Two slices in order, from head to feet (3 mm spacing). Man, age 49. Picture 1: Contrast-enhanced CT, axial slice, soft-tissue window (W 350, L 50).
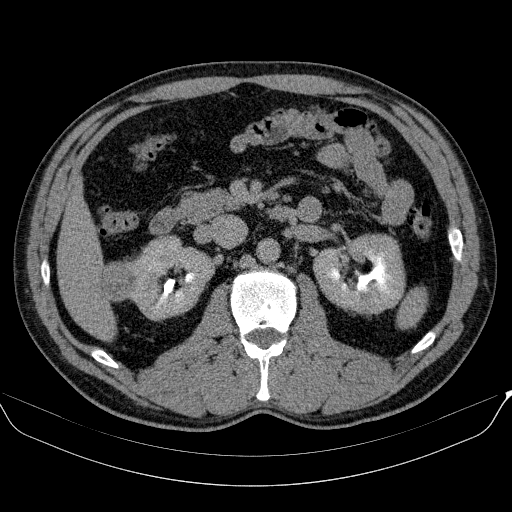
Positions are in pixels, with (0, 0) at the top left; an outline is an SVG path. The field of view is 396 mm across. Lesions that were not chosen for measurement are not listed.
- Tumor in the right kidney: 34 mm in long axis, averaging 45 HU; outline M117 259L127 261L136 275V285L126 300L120 302L108 299L102 289V274L104 266Z
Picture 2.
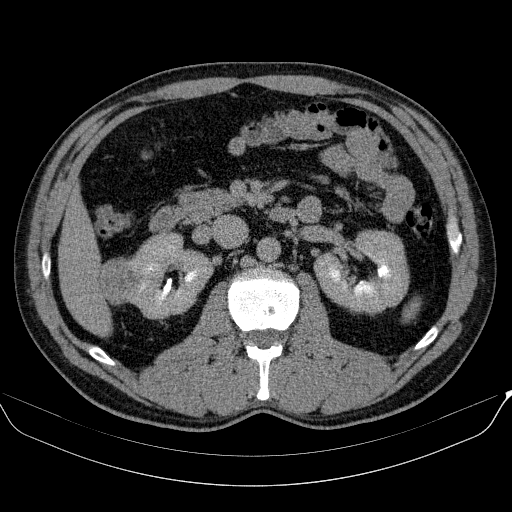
- Tumor in the right kidney: 37 × 30 mm, mean 45 HU; outline M115 257L125 259L137 273L139 282L135 292L122 304L109 302L101 287V268L106 261Z
Pathology of the tumor in the right kidney: renal cell carcinoma of the clear cell type.